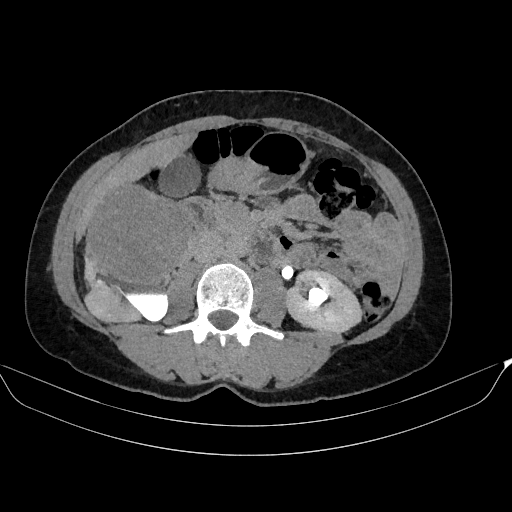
Picture 1: Contrast-enhanced CT (delayed phase), axial slice, soft-tissue window (W 350, L 50).
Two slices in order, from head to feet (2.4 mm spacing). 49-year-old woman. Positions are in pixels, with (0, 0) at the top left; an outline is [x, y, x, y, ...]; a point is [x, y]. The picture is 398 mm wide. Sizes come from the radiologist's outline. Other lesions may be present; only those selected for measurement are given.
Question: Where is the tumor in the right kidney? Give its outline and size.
Answer: Outline [135, 185, 182, 206, 191, 219, 191, 237, 184, 255, 172, 271, 155, 282, 133, 283, 118, 278, 105, 271, 90, 252, 88, 232, 93, 215, 104, 196, 117, 186], 8.3 × 7.9 cm, about 45 HU.
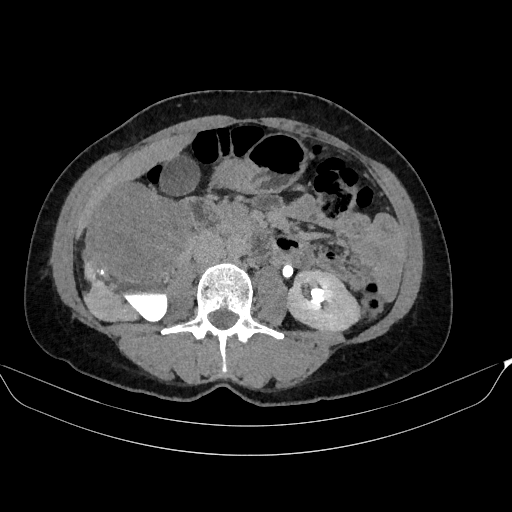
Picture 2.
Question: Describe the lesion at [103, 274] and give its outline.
Answer: Edge of the right renal lesion, 2.2 × 0.9 cm; outline [92, 256, 94, 256, 104, 266, 108, 273, 108, 278, 98, 275, 92, 269, 90, 262].
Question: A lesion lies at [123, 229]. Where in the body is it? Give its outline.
Answer: Tumor in the right kidney, 8.3 cm in long axis, averaging 45 HU; outline [119, 184, 138, 184, 171, 200, 185, 209, 190, 219, 191, 237, 186, 249, 173, 268, 156, 280, 134, 282, 116, 275, 94, 255, 87, 243, 87, 232, 95, 208, 108, 190].
Pathology of the tumor in the right kidney: clear cell renal cell carcinoma.